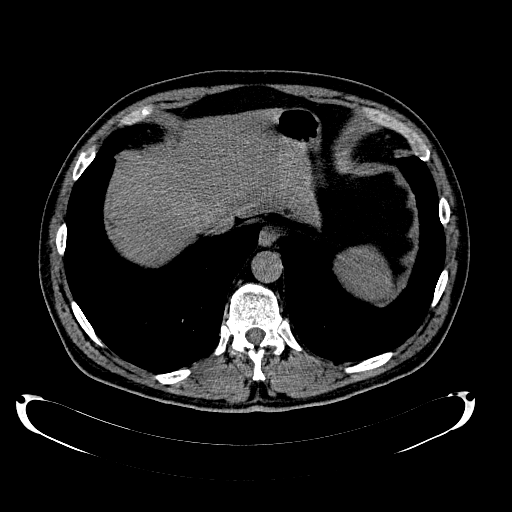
Delayed-phase CT, axial slice, soft-tissue window (W 300, L 70).
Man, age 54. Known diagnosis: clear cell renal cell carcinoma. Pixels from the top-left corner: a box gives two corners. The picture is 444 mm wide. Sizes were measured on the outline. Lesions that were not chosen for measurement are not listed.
- Lesion in the liver: 1.1 × 0.8 cm, about −35 HU; box x1=282 y1=207 x2=294 y2=215